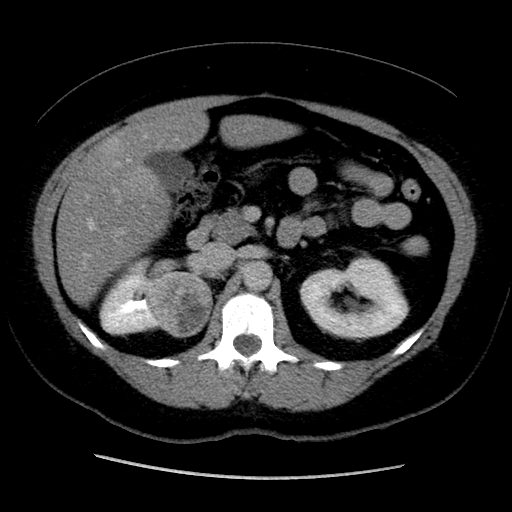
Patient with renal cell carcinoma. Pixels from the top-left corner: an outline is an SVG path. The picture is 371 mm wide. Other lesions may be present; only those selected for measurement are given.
FINDINGS:
1. The picture shows a lesion in the liver, 26 × 22 mm; outline M140 169H145L151 172L157 180V189L155 194L147 198L133 199L126 196L124 192V185L127 177L131 172Z.
2. Right renal mass: 49 × 45 mm; outline M186 272L196 275L205 281L209 289L211 305L207 319L201 330L192 335L175 336L156 322L152 314L149 302L150 288L155 279L167 273Z.
Delayed-phase CT, axial slice, soft-tissue window.